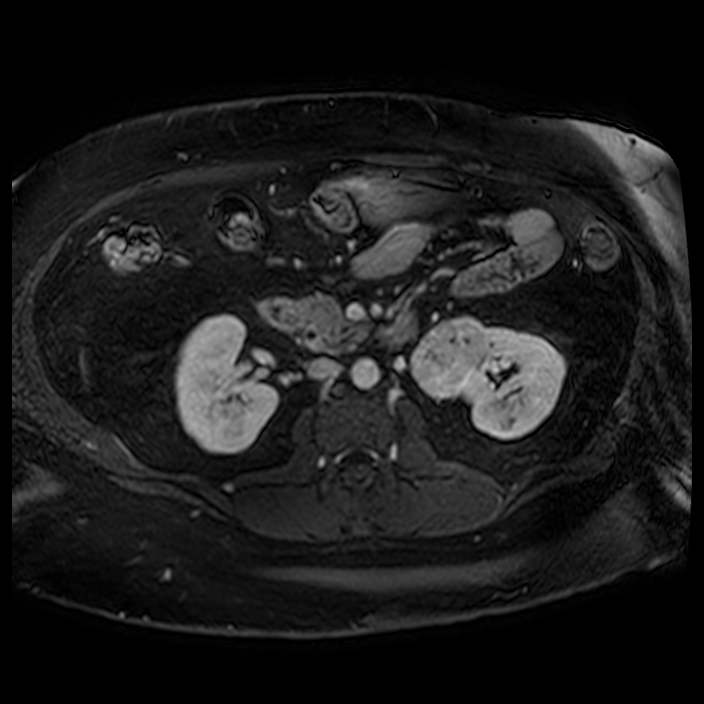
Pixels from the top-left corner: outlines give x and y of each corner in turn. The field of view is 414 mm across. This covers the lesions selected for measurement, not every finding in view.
A mass in the left kidney is seen (5.1 × 3.6 cm); <outline>462 318 472 319 483 326 487 334 487 346 468 381 451 396 439 396 426 391 413 373 413 353 440 325</outline>.
Tissue diagnosis of the mass in the left kidney: clear cell RCC.
Axial slice of a post-contrast fat-suppressed T1-weighted MRI.